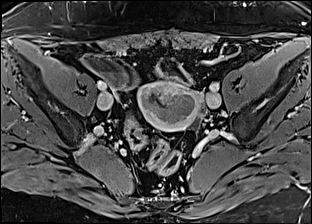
Picture 1: Axial slice of a post-contrast fat-suppressed T1-weighted MRI.
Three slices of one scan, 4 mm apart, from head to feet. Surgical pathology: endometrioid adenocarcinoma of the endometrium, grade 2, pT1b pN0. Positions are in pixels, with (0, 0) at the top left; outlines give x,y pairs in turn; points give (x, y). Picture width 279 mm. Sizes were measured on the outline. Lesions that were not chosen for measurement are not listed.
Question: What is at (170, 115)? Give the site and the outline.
Answer: Uterus with the tumor inside it, 5.8 cm in long axis; outline (152,82,172,82,197,92,200,103,188,126,178,130,164,130,149,123,142,114,137,99,138,88).
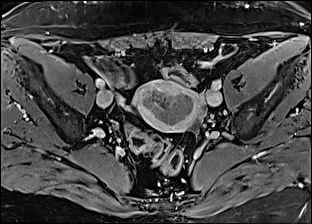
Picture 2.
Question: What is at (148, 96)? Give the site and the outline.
Answer: Uterus with the tumor inside it, 6.2 cm in long axis; outline (153,80,173,81,199,94,201,108,186,130,161,131,148,124,135,105,134,97,137,88).
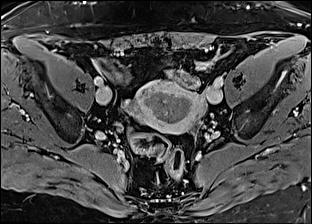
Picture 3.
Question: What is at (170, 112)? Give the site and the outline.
Answer: Uterus with the tumor inside it, 6.7 × 4.8 cm; outline (153,81,170,81,200,95,203,108,197,121,185,132,161,132,133,113,130,104,139,89).